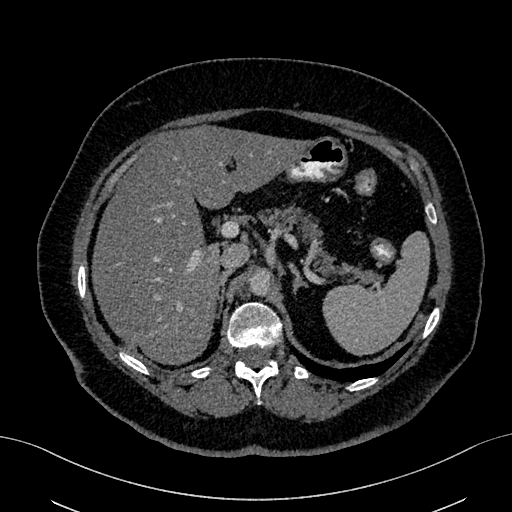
Picture 1: Contrast-enhanced CT (venous phase), axial slice, soft-tissue window.
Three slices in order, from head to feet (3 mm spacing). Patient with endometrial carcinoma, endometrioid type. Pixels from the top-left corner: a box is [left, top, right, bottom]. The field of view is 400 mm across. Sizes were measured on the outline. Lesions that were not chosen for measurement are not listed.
Measured lesion:
- Lymph node: 1.2 × 1.1 cm; box [237, 285, 250, 300]
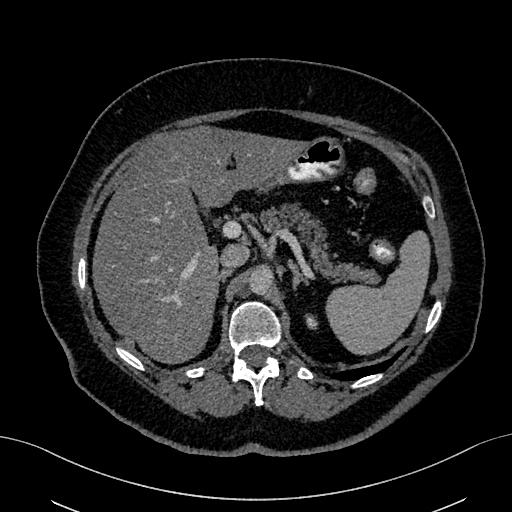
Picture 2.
- Edge of the lymph node: 1.0 cm in short axis; box [237, 286, 250, 298]
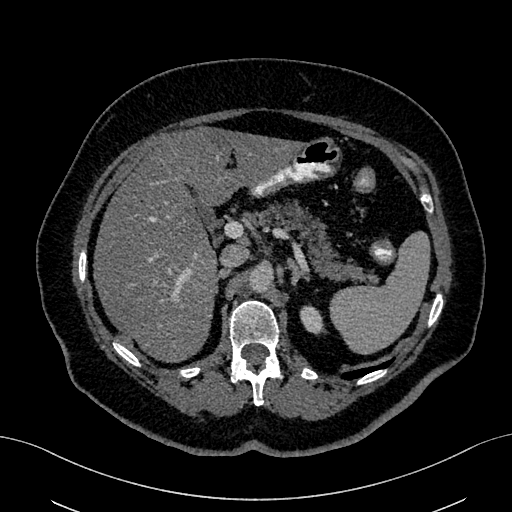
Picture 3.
- Edge of the lymph node: 1.1 × 1.0 cm; box [238, 284, 250, 296]